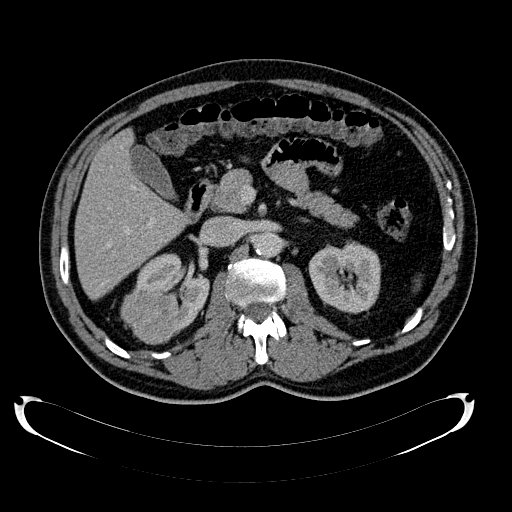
Picture 1: Contrast-enhanced CT (venous phase), axial slice, soft-tissue window, mean of 3 thin slices.
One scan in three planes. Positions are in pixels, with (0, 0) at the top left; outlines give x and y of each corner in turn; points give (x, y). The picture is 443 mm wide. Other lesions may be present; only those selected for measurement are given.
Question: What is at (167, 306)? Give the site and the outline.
Answer: Right renal mass, 5.2 × 4.7 cm; <outline>150 292 175 297 178 312 169 339 159 343 146 342 122 321 122 304 128 294</outline>.
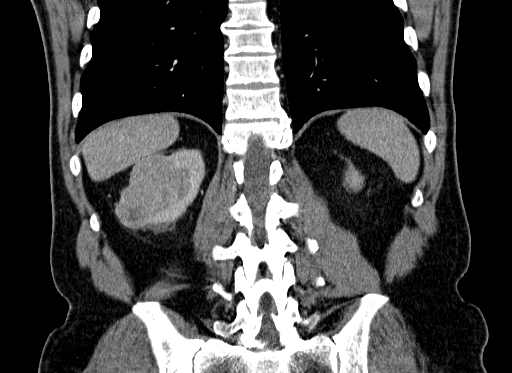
Picture 2: Coronal reformat of a contrast-enhanced CT (venous phase), soft-tissue window (W 360, L 60).
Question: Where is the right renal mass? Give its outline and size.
Answer: <outline>154 151 161 151 173 164 179 177 175 200 171 202 170 208 165 210 165 215 155 217 138 228 129 228 121 222 115 210 121 191 130 184 134 164</outline>, 7.3 × 4.4 cm.
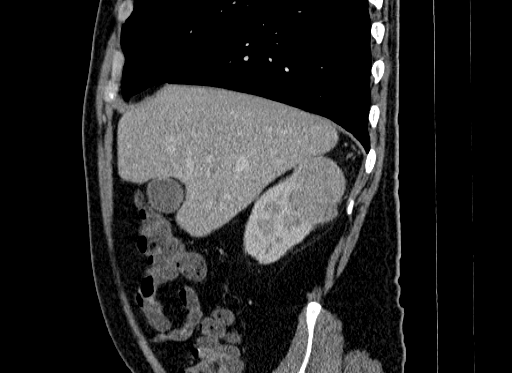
Picture 3: Venous-phase CT, sagittal reformat, soft-tissue window (W 360, L 60).
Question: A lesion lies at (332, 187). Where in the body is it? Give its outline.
Answer: Right renal mass, 6.0 × 4.3 cm; <outline>320 156 331 159 342 172 344 188 336 216 329 221 311 224 298 218 291 198 292 187 297 179 296 167 303 159</outline>.
Whole right renal mass: 5.5 × 4.7 × 6.7 cm (long axis, short axis, height); volume about 76 mL.
Tissue diagnosis of the right renal mass: clear cell renal cell carcinoma.